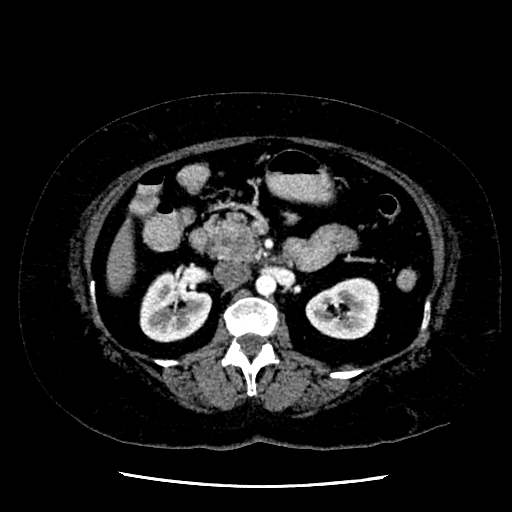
Picture 1: Arterial-phase CT, axial slice, soft-tissue window (W 300, L 70).
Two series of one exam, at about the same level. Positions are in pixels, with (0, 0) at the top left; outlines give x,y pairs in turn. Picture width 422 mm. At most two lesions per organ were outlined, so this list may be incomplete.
Selected for measurement: A mass in the head of the pancreas is seen (33 × 26 mm, about 80 HU); outline (228,229,244,229,251,234,253,239,253,250,250,255,242,258,225,258,218,254,215,247,215,240,217,235).
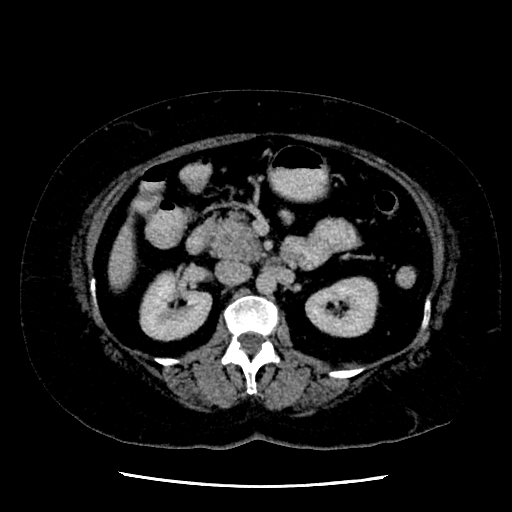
Picture 2: Axial slice of a contrast-enhanced CT (venous phase), soft-tissue window (W 300, L 70).
Mass in the head of the pancreas: 32 × 23 mm, mean 70 HU; outline (234,231,246,233,253,239,254,243,254,252,251,257,244,259,222,255,219,253,217,248,217,242,219,237,223,234).
Mean attenuation of the mass in the head of the pancreas: 80 HU on picture 1 (arterial phase) and 70 HU on picture 2 (venous phase).
The mass in the head of the pancreas proved to be ductal adenocarcinoma of the pancreas.